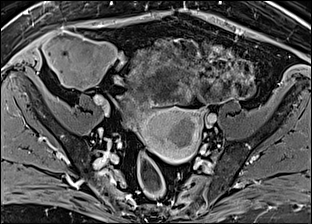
Picture 1: Axial slice of a post-contrast fat-suppressed T1-weighted MRI. 279 mm wide.
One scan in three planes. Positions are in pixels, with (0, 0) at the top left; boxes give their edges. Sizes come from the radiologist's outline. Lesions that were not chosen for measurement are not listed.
FINDINGS: The tumor-bearing uterus is seen (5.5 × 4.7 cm); box (left=140, top=108, right=200, bottom=159).
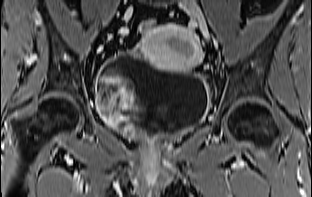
Picture 2: Coronal reformat of a post-contrast fat-suppressed T1-weighted MRI. 279 mm wide.
FINDINGS: The tumor-bearing uterus is seen (5.5 × 4.5 cm); box (left=140, top=22, right=200, bottom=73).
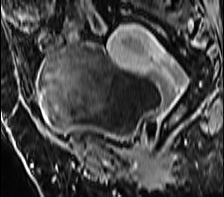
Picture 3: Sagittal reformat of a post-contrast fat-suppressed T1-weighted MRI. 200 mm wide.
FINDINGS: The tumor-bearing uterus is seen (5.6 × 4.3 cm); box (left=108, top=22, right=168, bottom=75).
In three dimensions the tumor-bearing uterus is 5.5 × 4.7 × 4.8 cm (long axis, short axis, height), with a volume near 60 mL.